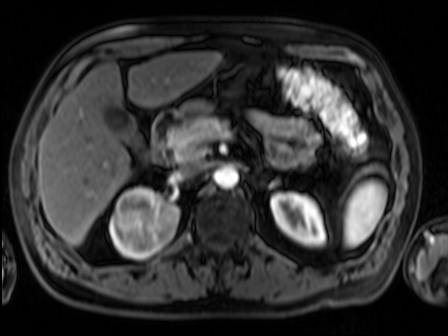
Picture 1: Post-contrast fat-suppressed T1-weighted MRI, axial slice.
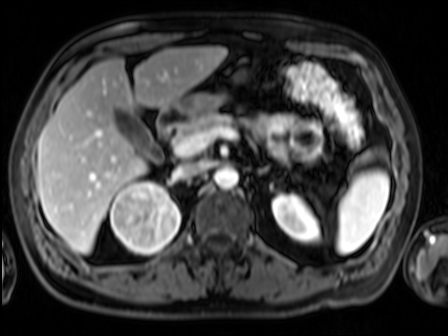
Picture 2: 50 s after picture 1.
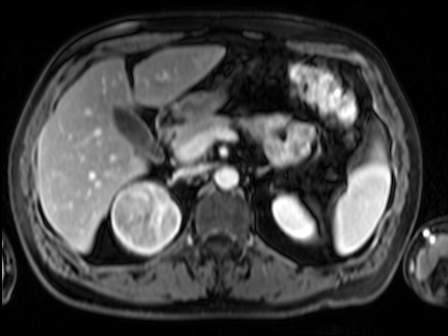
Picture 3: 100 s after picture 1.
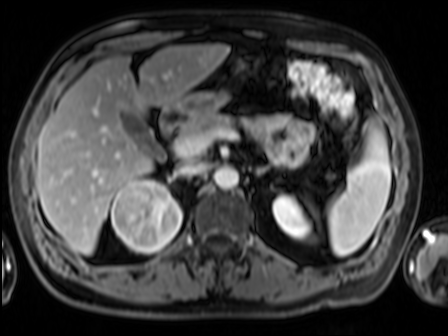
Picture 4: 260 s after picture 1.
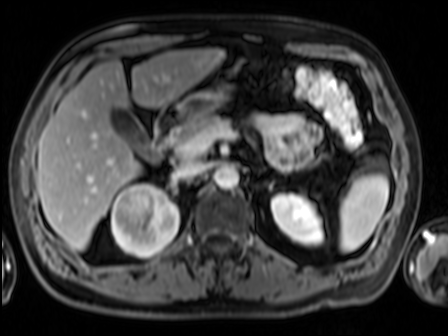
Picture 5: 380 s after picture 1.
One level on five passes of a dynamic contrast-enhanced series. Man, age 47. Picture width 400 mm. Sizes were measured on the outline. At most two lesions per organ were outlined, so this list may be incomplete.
FINDINGS: Tumor in the right kidney: 5.8 cm in long axis.
IMPRESSION: Pathology of the tumor in the right kidney: renal cell carcinoma of the clear cell type.